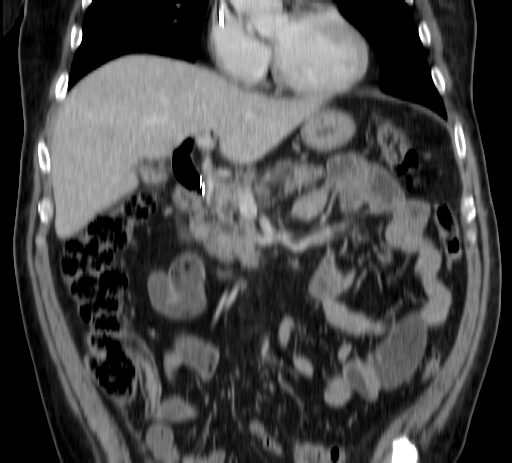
Coronal reformat of a contrast-enhanced CT, soft-tissue window (W 350, L 50).
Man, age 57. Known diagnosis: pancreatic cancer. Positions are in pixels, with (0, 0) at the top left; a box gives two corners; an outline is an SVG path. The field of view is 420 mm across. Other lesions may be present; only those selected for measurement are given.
| Finding | Details | Position |
|---|---|---|
| Outer part of the mass in the pancreas | 7 × 2 mm | box x1=226 y1=189 x2=234 y2=191 |
| Pancreatic lesion | 23 × 10 mm, about 20 HU | outline M222 222H238L246 226L245 230L241 233L240 229L236 227L232 229L233 233L226 234L223 233L219 226Z |